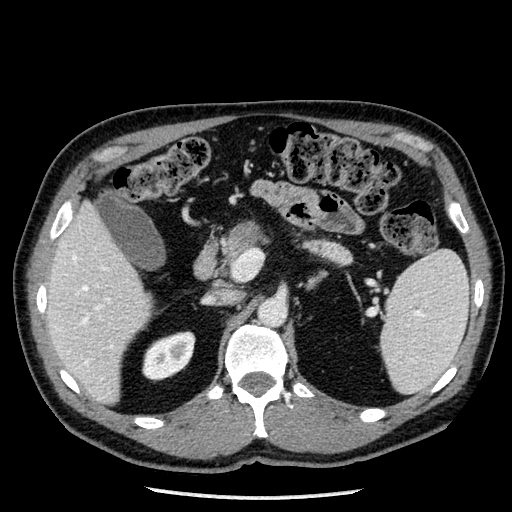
Picture 1: Axial slice of a contrast-enhanced CT (venous phase), soft-tissue window (W 350, L 50).
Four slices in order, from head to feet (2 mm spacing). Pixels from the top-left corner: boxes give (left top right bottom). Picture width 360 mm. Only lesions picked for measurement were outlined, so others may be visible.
- Outlined region along the pancreatic duct: box (227 221 262 251)
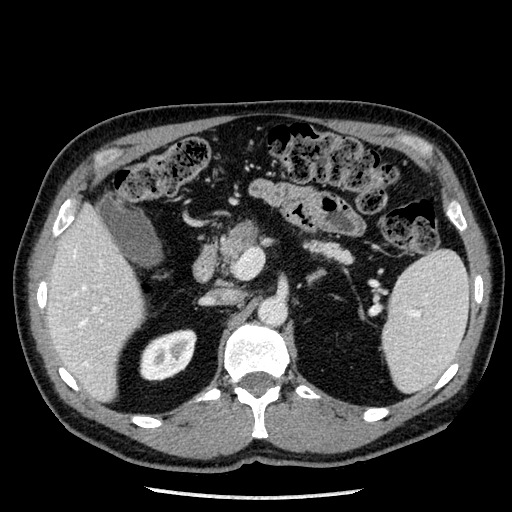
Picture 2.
- Edge of the outlined region along the pancreatic duct: box (228 220 258 249)
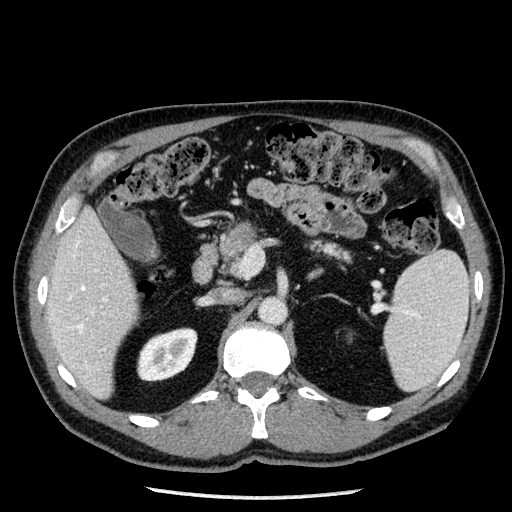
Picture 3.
- Outer part of the outlined region along the pancreatic duct: box (229 221 256 247)
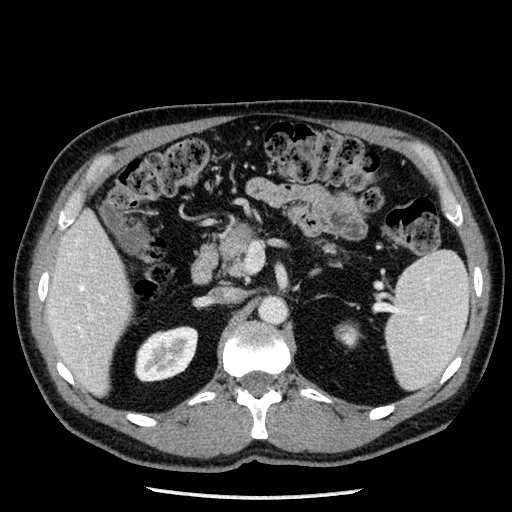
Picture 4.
- Edge of the outlined region along the pancreatic duct: box (228 223 252 245)